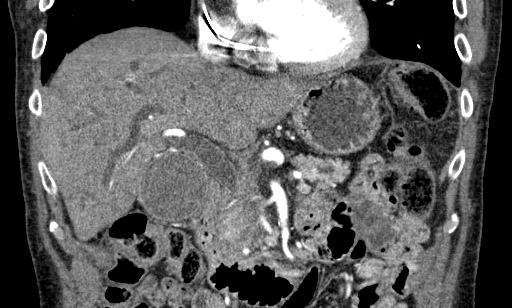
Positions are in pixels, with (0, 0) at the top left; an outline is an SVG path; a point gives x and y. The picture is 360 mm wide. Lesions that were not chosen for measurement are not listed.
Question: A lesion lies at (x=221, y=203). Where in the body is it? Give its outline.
Answer: Mass in the head of the pancreas, 49 × 36 mm; outline M258 195L250 199L255 207L244 211L249 213L247 215L249 220L256 223L257 229L251 231L258 233L250 243H233L227 240L241 238L235 236L239 234L221 231L217 228L218 223L192 216L203 210L210 198Z.
Pathology of the mass in the head of the pancreas: ductal adenocarcinoma of the pancreas.
Arterial-phase CT, coronal reformat, soft-tissue window.